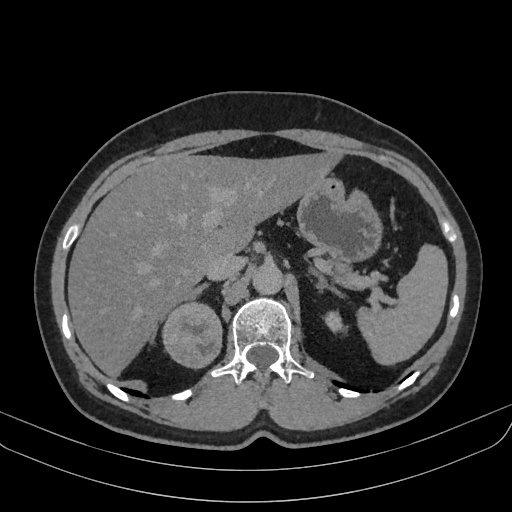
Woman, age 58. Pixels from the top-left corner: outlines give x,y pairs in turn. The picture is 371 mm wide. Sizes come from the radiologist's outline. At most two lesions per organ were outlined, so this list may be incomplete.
Measured lesion:
- Tumor in the right kidney: 48 × 44 mm, mean 55 HU; outline (190,302,208,306,221,325,221,343,217,354,211,362,199,367,188,367,174,360,164,347,162,339,162,328,170,312)
Pathology of the tumor in the right kidney: clear cell renal cell carcinoma.
Contrast-enhanced CT (delayed phase), axial slice, soft-tissue window (W 400, L 50).